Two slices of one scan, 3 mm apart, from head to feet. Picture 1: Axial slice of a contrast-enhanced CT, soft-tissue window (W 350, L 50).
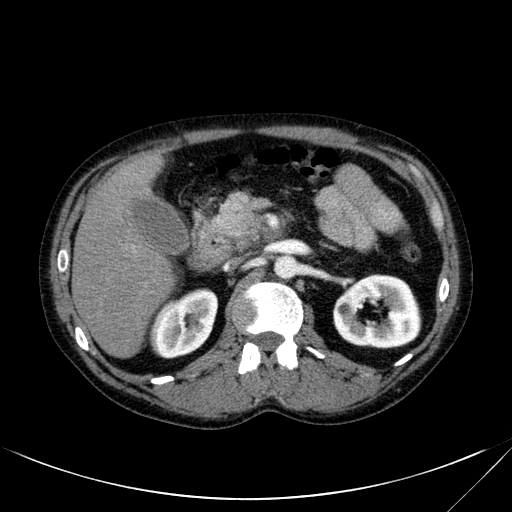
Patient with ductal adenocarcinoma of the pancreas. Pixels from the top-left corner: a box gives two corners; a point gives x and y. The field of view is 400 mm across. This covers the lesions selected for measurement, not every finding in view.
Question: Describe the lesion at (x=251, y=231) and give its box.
Answer: Tumor in the head of the pancreas, 26 × 22 mm, averaging 45 HU; box x1=245 y1=215 x2=272 y2=246.
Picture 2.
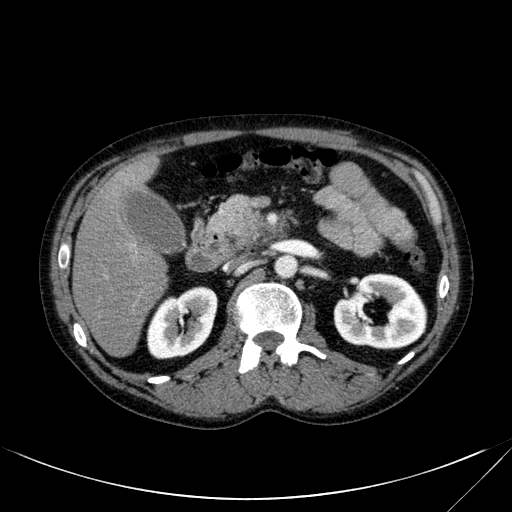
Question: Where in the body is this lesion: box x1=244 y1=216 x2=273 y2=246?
Answer: Tumor in the head of the pancreas, 26 × 22 mm, mean 45 HU.